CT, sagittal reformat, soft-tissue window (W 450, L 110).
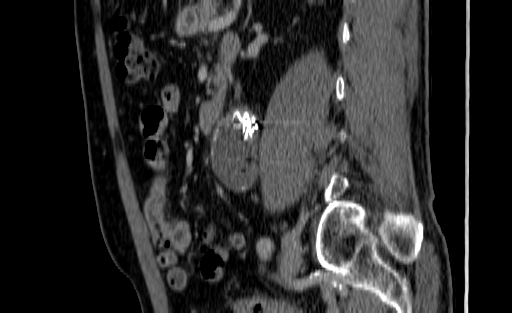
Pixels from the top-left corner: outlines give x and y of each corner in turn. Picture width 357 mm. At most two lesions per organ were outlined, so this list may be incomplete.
FINDINGS: The picture shows a part of the region outlined for the tumor in the pancreas at the edge of the picture, <outline>198 0 217 0 218 4 214 7 216 10 207 15 208 18 205 21 205 27 193 36 181 36 177 33 175 27 179 9</outline>.